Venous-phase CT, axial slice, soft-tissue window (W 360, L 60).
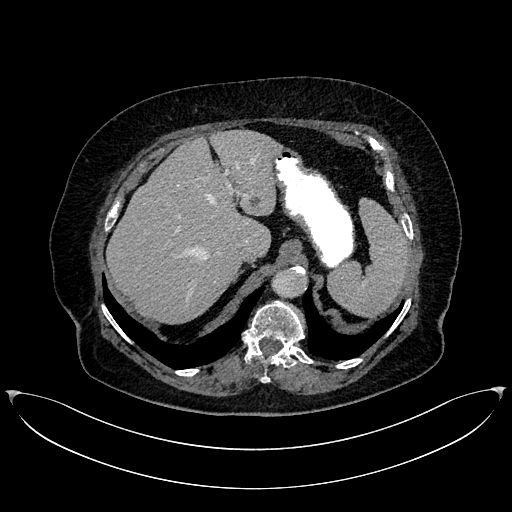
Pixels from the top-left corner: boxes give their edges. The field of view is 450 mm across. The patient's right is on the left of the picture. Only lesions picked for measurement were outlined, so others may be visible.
Measured lesion:
- Lesion in the liver: 12 × 10 mm; box (left=248, top=195, right=259, bottom=207)